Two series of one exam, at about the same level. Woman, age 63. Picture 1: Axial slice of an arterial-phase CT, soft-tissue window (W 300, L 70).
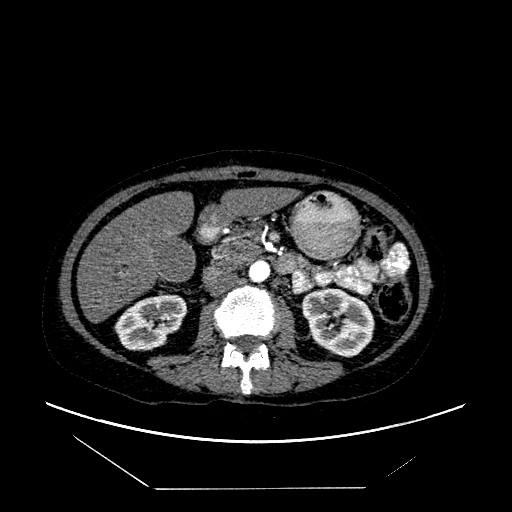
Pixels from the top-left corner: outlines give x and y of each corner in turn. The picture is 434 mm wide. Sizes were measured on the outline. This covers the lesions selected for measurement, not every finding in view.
FINDINGS: The picture shows a pancreatic mass, 4.0 × 2.4 cm, averaging 60 HU; <outline>238 238 248 238 261 248 260 254 253 261 240 266 221 266 217 263 215 256 216 250 220 244</outline>.
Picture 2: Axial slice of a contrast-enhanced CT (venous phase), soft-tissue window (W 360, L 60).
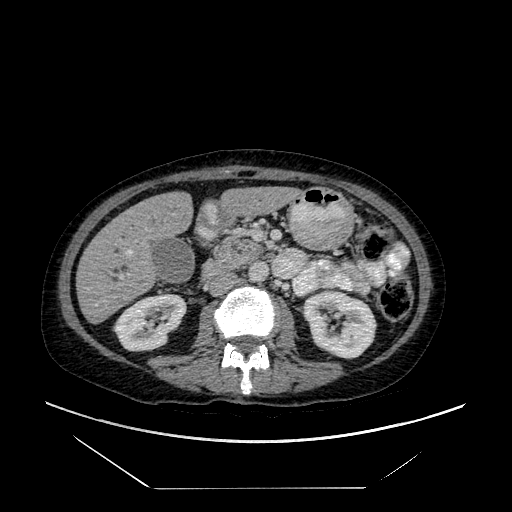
FINDINGS: A pancreatic mass is seen (4.0 × 2.7 cm, about 75 HU); <outline>230 237 237 239 250 239 258 242 261 246 261 252 259 256 246 266 239 268 230 268 219 262 215 255 215 251 219 244</outline>.
The pancreatic mass measures 60 HU on picture 1 (arterial phase) and 75 HU on picture 2 (venous phase).